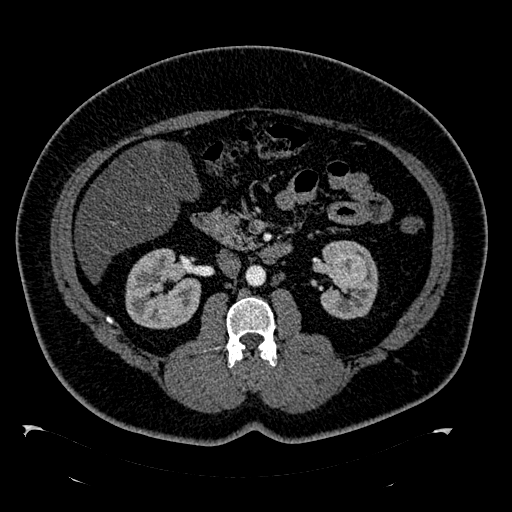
Picture 1: Contrast-enhanced CT, axial slice, soft-tissue window (W 400, L 90), mean of 3 thin slices.
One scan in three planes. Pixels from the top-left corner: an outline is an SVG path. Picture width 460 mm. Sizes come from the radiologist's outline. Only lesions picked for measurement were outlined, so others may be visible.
- Left renal mass: 3.5 × 3.2 cm; outline M343 252H353L357 253L363 257L366 265V273L363 279L358 284L349 287H340L335 285L333 282L331 276L332 262L337 254Z
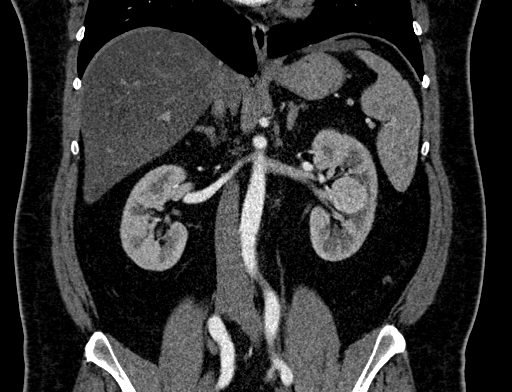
Picture 2: Coronal reformat of a contrast-enhanced CT, soft-tissue window.
- Left renal mass: 3.5 cm in long axis; outline M337 178H353L364 186L367 199L364 206L351 213H347L338 210L334 206L331 191L332 185Z
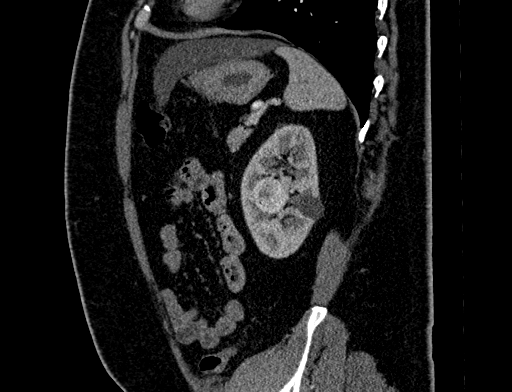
Picture 3: Sagittal reformat of a contrast-enhanced CT, soft-tissue window.
- Left renal mass: 3.4 cm in long axis; outline M271 177L276 178L287 193V199L284 206L275 213H268L263 211L253 199L251 192L263 178Z
In three dimensions the left renal mass is 3.5 × 3.2 × 3.3 cm (long axis, short axis, height), with a volume near 17 mL. Its size fits the recorded stage, pT1a.
Tissue diagnosis of the left renal mass: clear cell renal cell carcinoma.